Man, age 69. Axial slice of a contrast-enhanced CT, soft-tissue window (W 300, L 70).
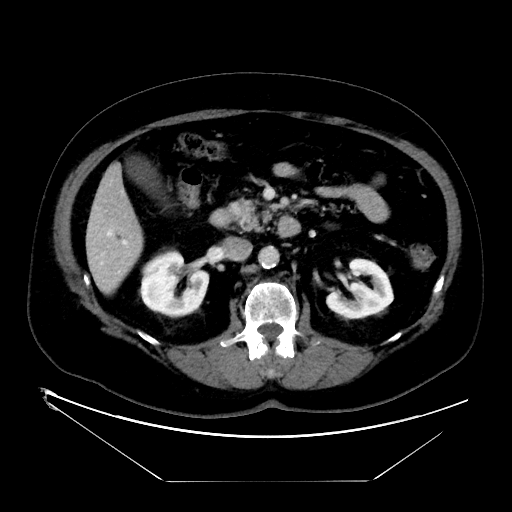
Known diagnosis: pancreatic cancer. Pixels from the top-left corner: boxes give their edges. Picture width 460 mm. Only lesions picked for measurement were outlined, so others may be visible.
- Pancreatic mass: 1.6 × 1.3 cm, averaging 85 HU; box (left=220, top=207, right=236, bottom=221)